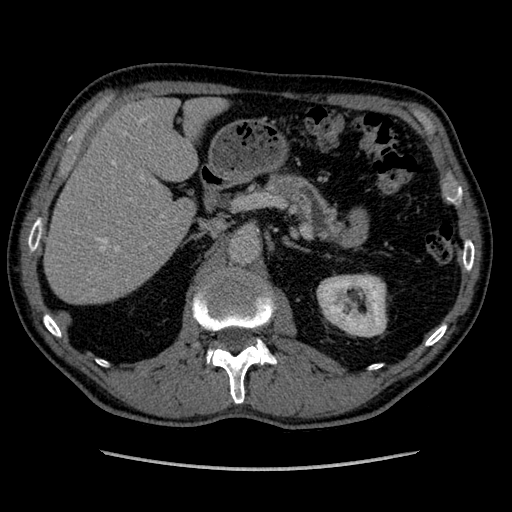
TECHNIQUE: CT, axial slice, soft-tissue window (W 450, L 110).
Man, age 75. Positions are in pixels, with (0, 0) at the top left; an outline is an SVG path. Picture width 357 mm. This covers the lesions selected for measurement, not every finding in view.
FINDINGS: The outlined region in the pancreas is seen (5.9 cm in long axis, mean 60 HU); outline M287 173L313 186L335 212L341 225V235L333 239L319 238L306 211L279 190L276 179Z.